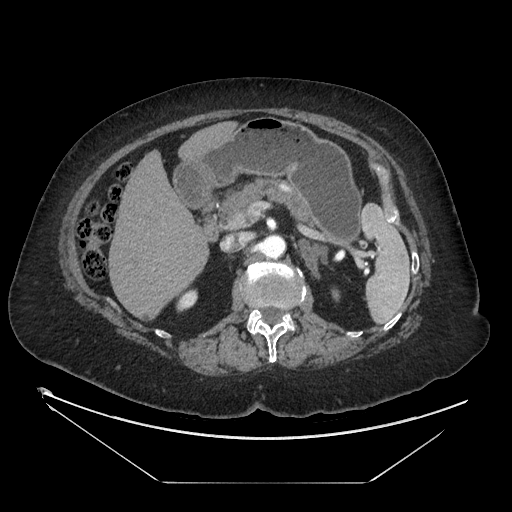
TECHNIQUE: Contrast-enhanced CT (arterial phase), axial slice, soft-tissue window (W 400, L 40).
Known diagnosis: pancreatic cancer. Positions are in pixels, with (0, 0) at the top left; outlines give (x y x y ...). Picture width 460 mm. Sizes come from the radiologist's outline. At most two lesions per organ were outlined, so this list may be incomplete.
FINDINGS: Mass in the pancreas: 46 × 19 mm, mean 45 HU; outline (251 184 261 192 261 198 228 216 222 217 216 214 217 208 231 190 240 191).